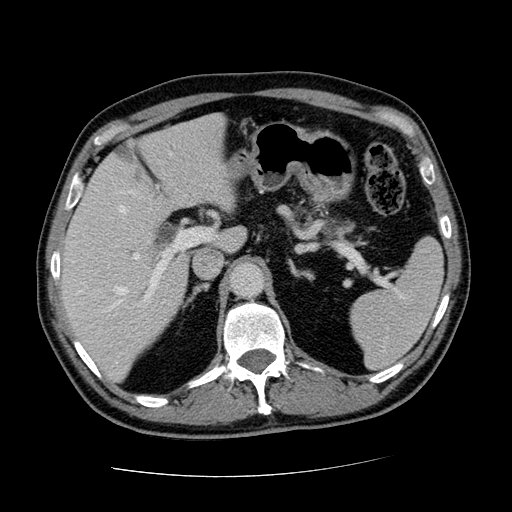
Picture 1: CT, axial slice, soft-tissue window (W 360, L 60).
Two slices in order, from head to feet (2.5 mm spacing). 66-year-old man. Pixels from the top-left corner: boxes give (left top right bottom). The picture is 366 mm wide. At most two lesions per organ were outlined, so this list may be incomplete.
[{"finding": "lesion in the liver", "details": "1.6 cm in long axis", "box": "(112 142 133 162)"}]
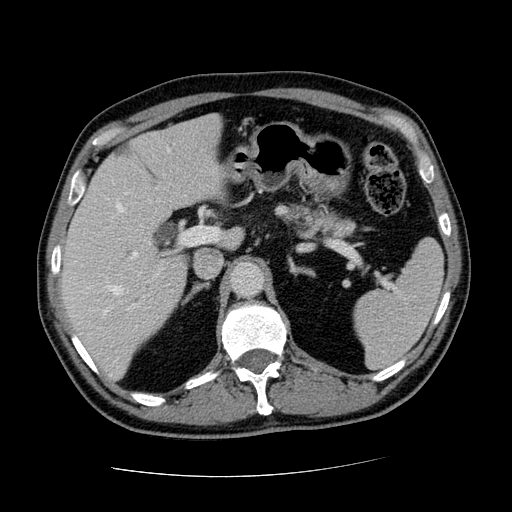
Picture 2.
[{"finding": "lesion in the liver", "details": "1.7 cm in long axis", "box": "(112 142 132 158)"}]